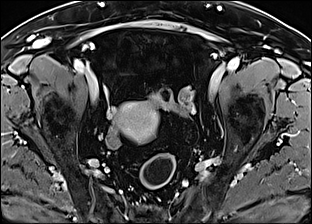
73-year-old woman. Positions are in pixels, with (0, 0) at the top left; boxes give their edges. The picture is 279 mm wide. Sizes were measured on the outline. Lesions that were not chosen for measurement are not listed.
Measured lesion:
- Edge of the uterine tumor: 20 × 17 mm; box (left=125, top=107, right=145, bottom=125)
Post-contrast fat-suppressed T1-weighted MRI, oblique axial slice.